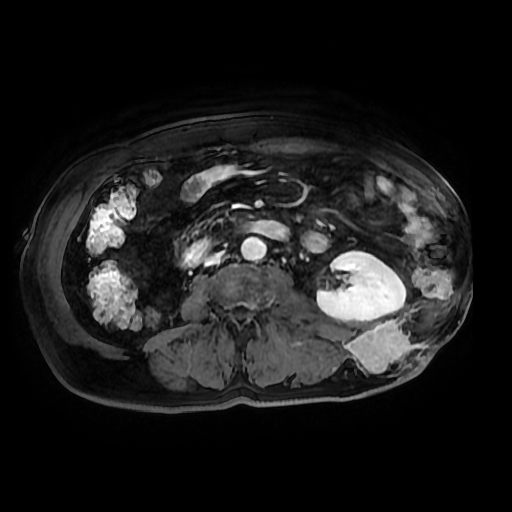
Post-contrast fat-suppressed T1-weighted MRI, axial slice.
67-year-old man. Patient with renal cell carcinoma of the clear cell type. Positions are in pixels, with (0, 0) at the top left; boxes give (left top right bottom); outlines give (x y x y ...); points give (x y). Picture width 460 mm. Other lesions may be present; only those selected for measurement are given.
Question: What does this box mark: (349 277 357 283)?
Answer: Outer part of the left renal mass, 8 × 6 mm.
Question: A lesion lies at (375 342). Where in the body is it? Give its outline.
Answer: Mass in the posterior abdominal wall, 55 × 43 mm; outline (392 320 408 340 409 346 405 352 389 360 382 372 373 373 349 350 348 344 378 325).